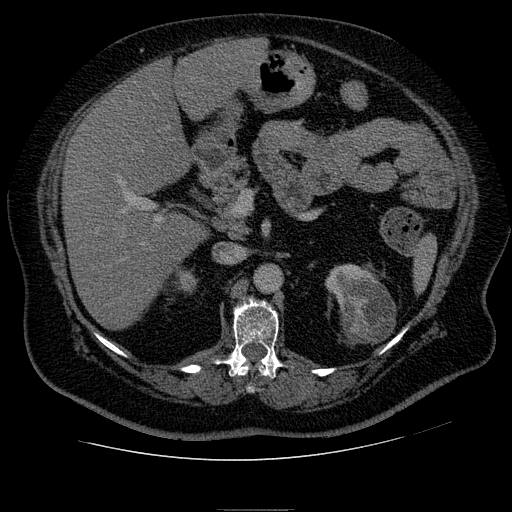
Picture 1: Contrast-enhanced CT, axial slice, soft-tissue window.
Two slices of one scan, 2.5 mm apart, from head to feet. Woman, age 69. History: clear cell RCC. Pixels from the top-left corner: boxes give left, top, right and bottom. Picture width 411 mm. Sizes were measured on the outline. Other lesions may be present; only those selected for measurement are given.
| Finding | Details | Position |
|---|---|---|
| Outer part of the mass in the right kidney | 24 mm in long axis | <box>175 266 196 292</box> |
| Left renal mass | 52 mm in long axis | <box>341 280 395 343</box> |
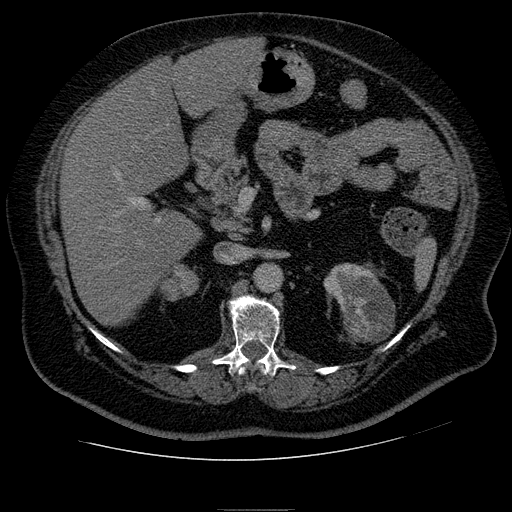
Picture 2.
| Finding | Details | Position |
|---|---|---|
| Mass in the right kidney | 32 × 28 mm | <box>160 263 199 301</box> |
| Left renal mass | 51 mm in long axis | <box>342 281 394 342</box> |